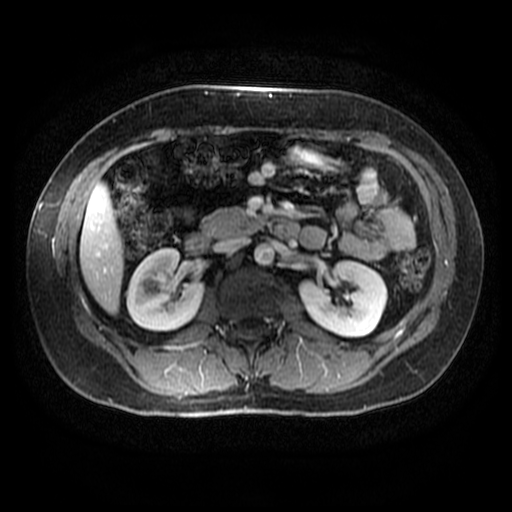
Picture 1: Post-contrast fat-suppressed T1-weighted MRI, axial slice.
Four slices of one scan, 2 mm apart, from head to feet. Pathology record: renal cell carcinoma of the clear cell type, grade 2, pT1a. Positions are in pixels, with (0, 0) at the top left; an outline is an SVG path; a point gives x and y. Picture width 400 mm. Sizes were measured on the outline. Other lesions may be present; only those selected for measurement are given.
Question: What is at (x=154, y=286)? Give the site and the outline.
Answer: Tumor in the right kidney, 27 mm in long axis; outline M152 269H161L165 271L169 277L171 287L169 297L147 300L143 299L140 293V281L143 274Z.
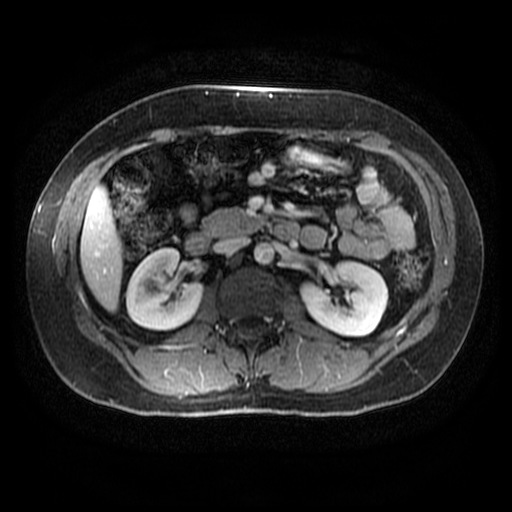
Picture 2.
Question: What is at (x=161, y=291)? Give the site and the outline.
Answer: Edge of the tumor in the right kidney, 23 mm in long axis; outline M150 272H156L164 276L167 284V293L165 297L150 299L143 297L141 291V282L146 274Z.
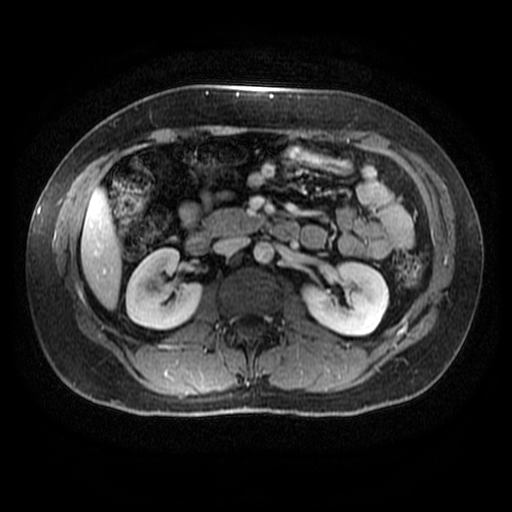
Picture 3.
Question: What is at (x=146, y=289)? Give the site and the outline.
Answer: Outer part of the tumor in the right kidney, 20 × 18 mm; outline M149 275L158 277L164 286L163 294L157 298L146 297L142 291V281L144 277Z.
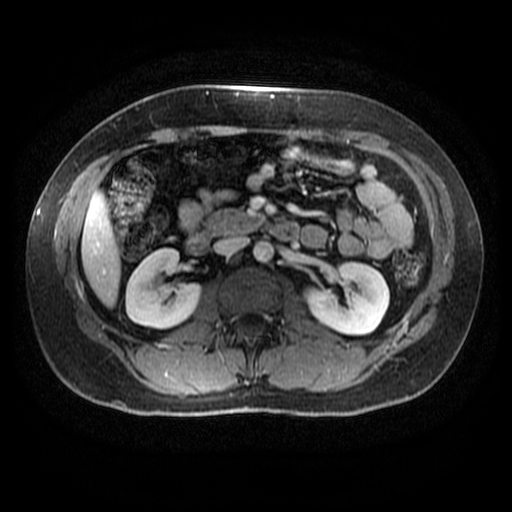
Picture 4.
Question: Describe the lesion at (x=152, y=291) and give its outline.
Answer: Edge of the tumor in the right kidney, 11 × 8 mm; outline M148 283H153L156 285V290L153 292H146L143 288L144 285Z.